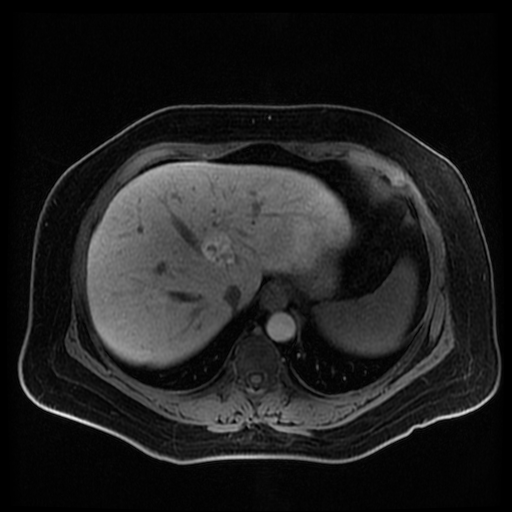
Axial slice of a post-contrast fat-suppressed T1-weighted MRI.
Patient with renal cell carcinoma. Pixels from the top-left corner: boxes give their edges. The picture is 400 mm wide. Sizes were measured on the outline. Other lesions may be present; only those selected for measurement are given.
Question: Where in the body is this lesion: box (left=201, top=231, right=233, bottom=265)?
Answer: Mass in the liver, 2.9 × 2.3 cm.